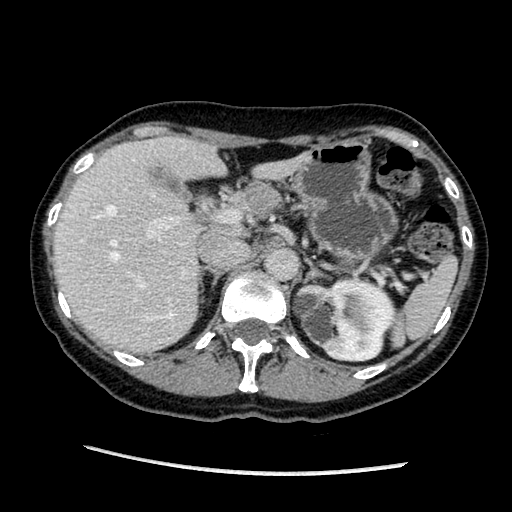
Axial slice of a venous-phase CT, soft-tissue window (W 350, L 50).
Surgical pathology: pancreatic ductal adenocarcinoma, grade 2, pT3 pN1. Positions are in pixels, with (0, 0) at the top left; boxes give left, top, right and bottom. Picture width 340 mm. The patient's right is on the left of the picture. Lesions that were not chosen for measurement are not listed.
The picture shows a mass in the body of the pancreas, 24 mm in long axis; <box>247 183 278 217</box>.